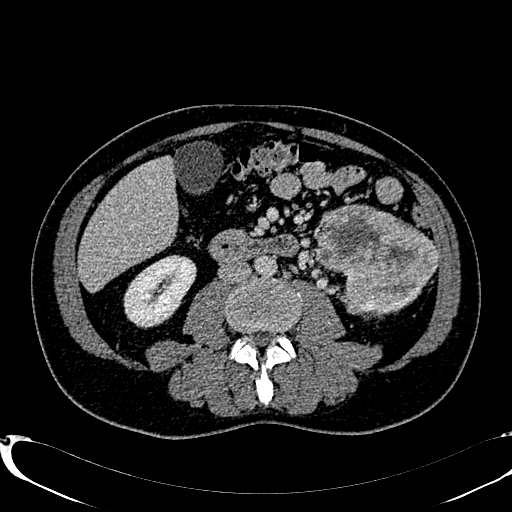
Picture 1: Axial slice of a venous-phase CT, soft-tissue window.
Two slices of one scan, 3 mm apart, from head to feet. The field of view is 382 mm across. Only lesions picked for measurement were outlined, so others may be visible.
The outlined region in the left kidney is seen (9.3 cm in long axis).
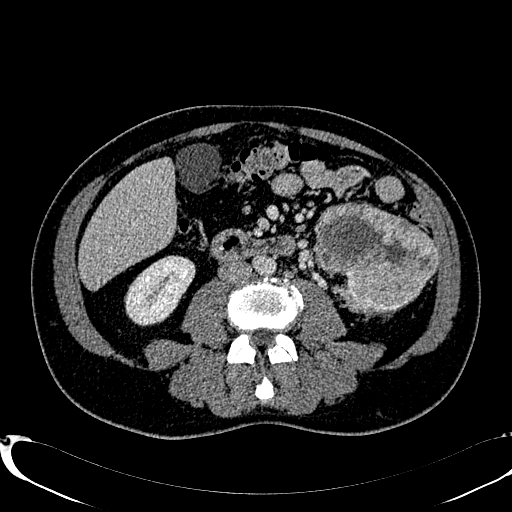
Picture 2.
Outlined region in the left kidney: 9.5 cm in long axis.
The tumor in the left kidney proved to be clear cell RCC.